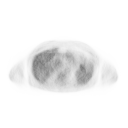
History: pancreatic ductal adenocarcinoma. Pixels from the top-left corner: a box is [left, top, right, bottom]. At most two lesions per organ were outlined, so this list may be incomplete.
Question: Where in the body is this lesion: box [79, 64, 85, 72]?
Answer: Region outlined for the pancreatic tail mass, mean SUV about 2.1.
Axial slice of a PET, inverted gray scale from SUV 0 to 5.